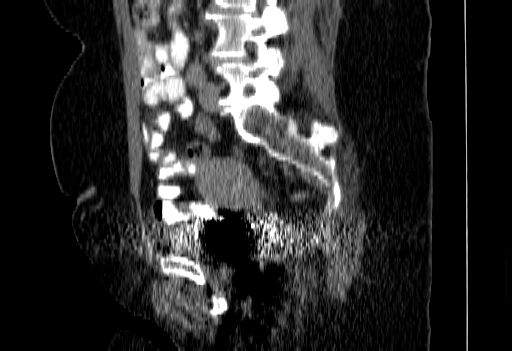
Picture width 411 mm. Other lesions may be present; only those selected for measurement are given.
Selected for measurement: A uterine tumor is seen (1.2 × 0.9 cm).
Pathology of the uterine tumor: endometrioid adenocarcinoma of the endometrium.
CT, sagittal reformat, soft-tissue window.